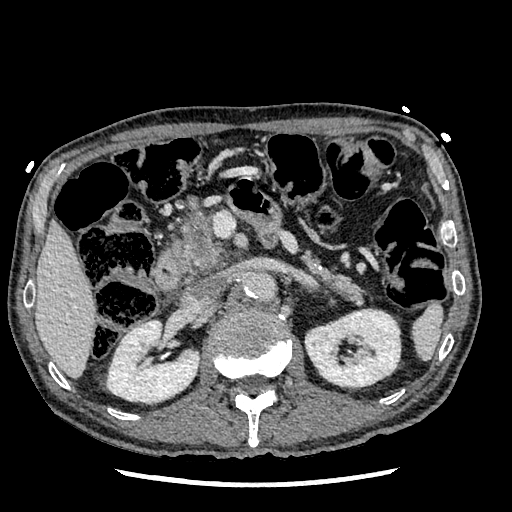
Picture 1: Axial slice of a contrast-enhanced CT (venous phase), soft-tissue window (W 350, L 50).
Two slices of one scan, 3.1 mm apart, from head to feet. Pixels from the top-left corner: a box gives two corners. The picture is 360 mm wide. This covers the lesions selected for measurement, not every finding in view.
Measured lesion: The picture shows a tumor in the head of the pancreas, 2.8 × 1.6 cm, about 55 HU; box x1=185 y1=215 x2=208 y2=254.
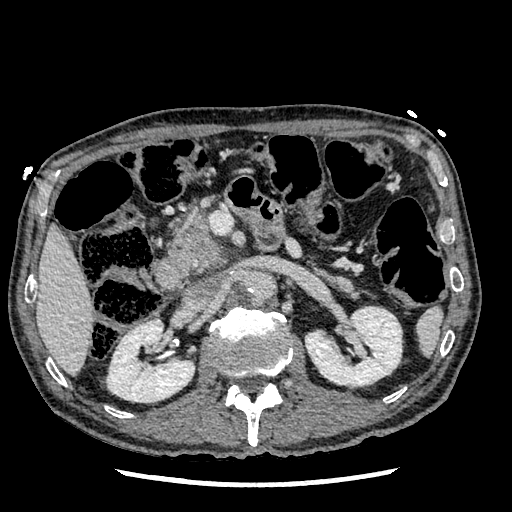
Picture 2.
Tumor in the head of the pancreas: 3.2 cm in long axis, about 80 HU; box x1=188 y1=218 x2=216 y2=263.
The tumor in the head of the pancreas proved to be ductal adenocarcinoma of the pancreas.